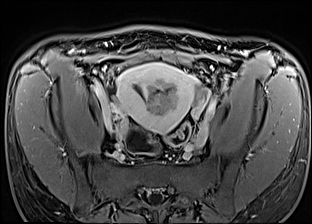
Picture 1: Oblique axial slice of a post-contrast fat-suppressed T1-weighted MRI.
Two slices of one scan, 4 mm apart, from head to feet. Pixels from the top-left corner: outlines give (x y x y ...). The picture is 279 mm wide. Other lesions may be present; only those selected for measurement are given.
Uterus with the tumor inside it: 71 mm in long axis; outline (163 62 191 77 194 86 194 95 183 117 169 131 162 134 147 128 121 109 117 96 117 79 120 74 146 63).
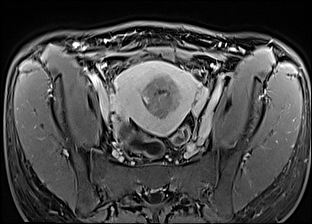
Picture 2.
The uterus with the tumor inside it is seen (74 mm in long axis); outline (145 62 166 62 191 75 195 82 194 97 189 110 177 127 165 136 147 130 123 109 116 96 114 82 117 76).
The tumor in the uterus proved to be endometrioid endometrial carcinoma.